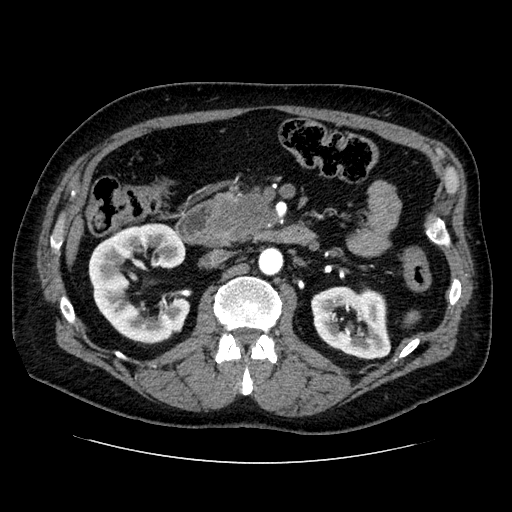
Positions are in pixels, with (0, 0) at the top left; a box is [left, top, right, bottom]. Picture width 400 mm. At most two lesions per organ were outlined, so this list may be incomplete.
FINDINGS: A mass in the head of the pancreas is seen (50 × 27 mm); box [215, 196, 277, 230].
IMPRESSION: Tissue diagnosis of the mass in the head of the pancreas: pancreatic ductal adenocarcinoma.
Contrast-enhanced CT (arterial phase), axial slice, soft-tissue window.